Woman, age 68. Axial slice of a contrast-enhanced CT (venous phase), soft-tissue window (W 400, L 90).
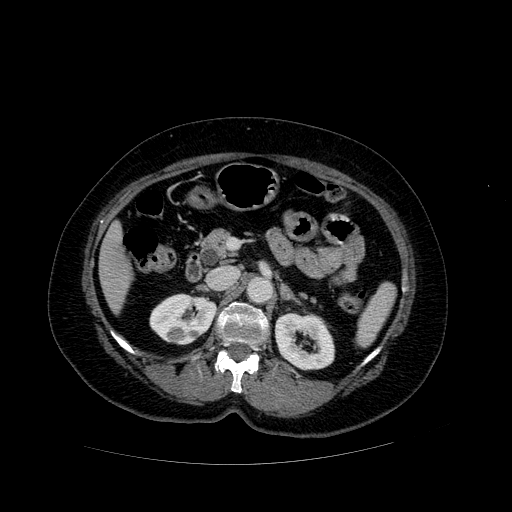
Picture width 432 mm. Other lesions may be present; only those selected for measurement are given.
A mass in the right kidney is seen (1.7 cm in long axis, about 90 HU).
The mass in the right kidney proved to be clear cell renal cell carcinoma.